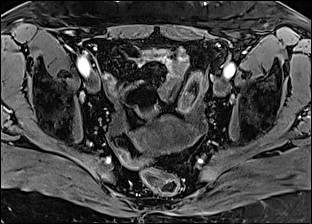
Picture 1: Axial slice of a post-contrast fat-suppressed T1-weighted MRI.
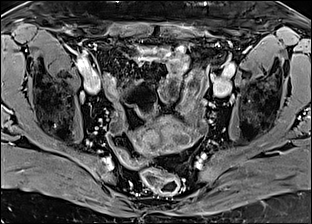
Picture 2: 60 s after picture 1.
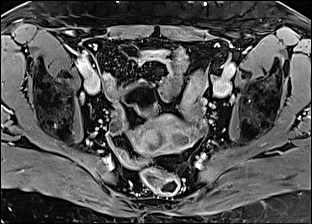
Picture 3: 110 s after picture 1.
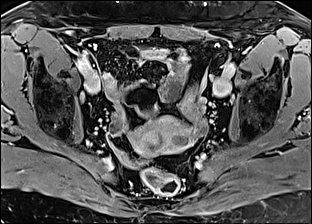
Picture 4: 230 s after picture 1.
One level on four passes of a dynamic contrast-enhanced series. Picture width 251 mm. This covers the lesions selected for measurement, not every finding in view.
Tumor-bearing uterus: 5.4 × 3.2 cm.
Signal of the tumor-bearing uterus, relative to picture 1: 1.7× on picture 2, 1.8× on picture 3 and 1.9× on picture 4.
The tumor in the uterus proved to be endometrioid adenocarcinoma of the endometrium.